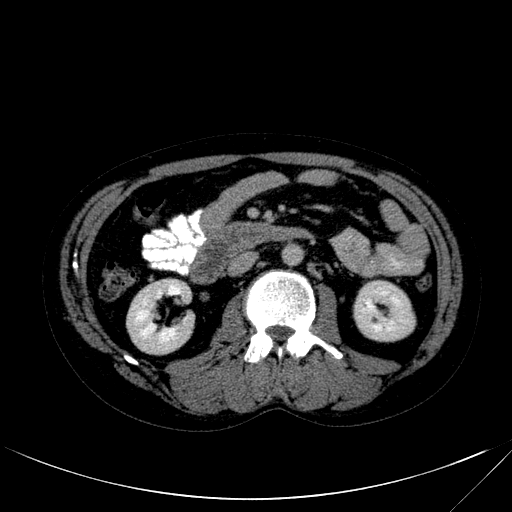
Picture 1: Axial slice of a contrast-enhanced CT, soft-tissue window.
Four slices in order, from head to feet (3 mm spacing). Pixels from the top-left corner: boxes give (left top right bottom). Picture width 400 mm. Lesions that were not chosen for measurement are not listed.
- Retroperitoneal lymph node: 9 × 6 mm; box (256 261 266 267)
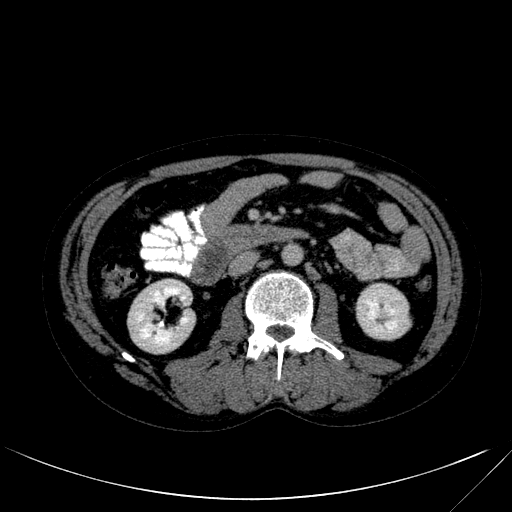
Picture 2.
- Retroperitoneal lymph node: 7 mm in short axis; box (256 259 273 269)
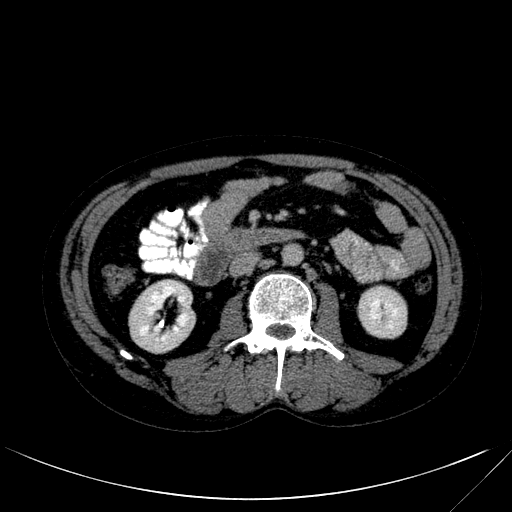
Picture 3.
- Retroperitoneal lymph node: 15 × 9 mm; box (257 259 275 269)
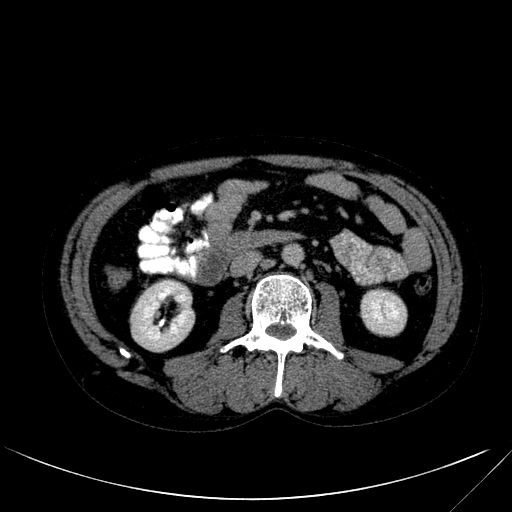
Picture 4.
- Retroperitoneal lymph node: 14 × 9 mm; box (259 259 276 270)